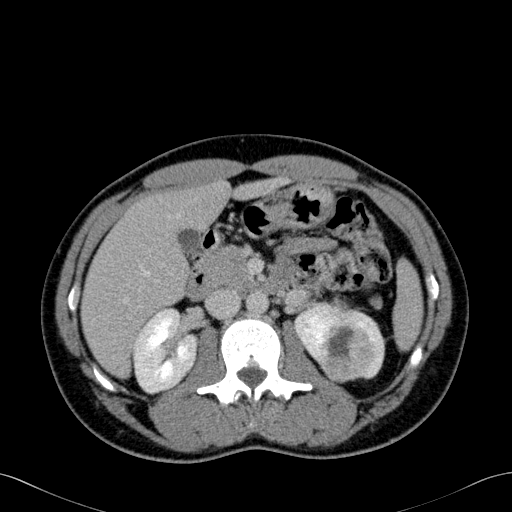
Picture 1: Axial slice of a CT, soft-tissue window (W 360, L 60). 351 mm wide.
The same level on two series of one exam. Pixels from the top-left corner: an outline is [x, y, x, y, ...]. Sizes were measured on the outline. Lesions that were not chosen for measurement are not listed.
[{"finding": "left renal mass", "details": "5.7 × 3.7 cm, mean 85 HU", "outline": "[337, 299, 346, 303, 352, 321, 371, 340, 374, 356, 365, 374, 337, 382, 330, 380, 322, 369, 320, 345, 328, 327, 329, 307, 332, 301]"}]
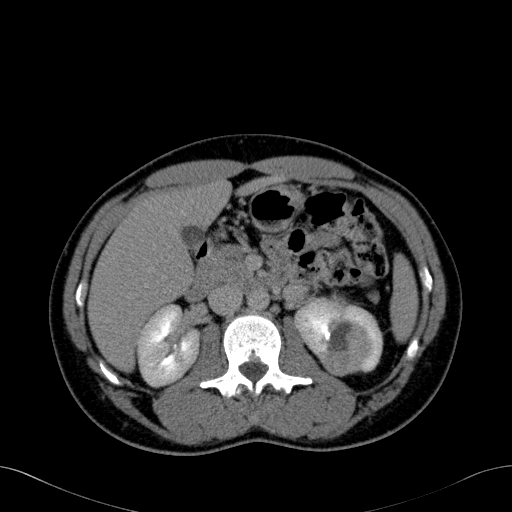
Picture 2: Contrast-enhanced CT (delayed phase), axial slice, soft-tissue window (W 400, L 90). 361 mm wide.
[{"finding": "left renal mass", "details": "5.7 × 3.8 cm, averaging 90 HU", "outline": "[333, 295, 343, 299, 351, 318, 366, 328, 373, 344, 372, 353, 364, 365, 344, 375, 330, 373, 320, 357, 320, 340, 328, 327, 322, 310, 325, 298]"}]
The left renal mass measures 85 HU on picture 1 and 90 HU on picture 2 (delayed phase).